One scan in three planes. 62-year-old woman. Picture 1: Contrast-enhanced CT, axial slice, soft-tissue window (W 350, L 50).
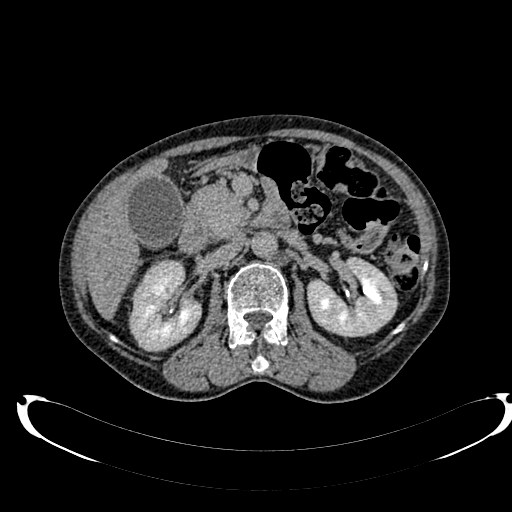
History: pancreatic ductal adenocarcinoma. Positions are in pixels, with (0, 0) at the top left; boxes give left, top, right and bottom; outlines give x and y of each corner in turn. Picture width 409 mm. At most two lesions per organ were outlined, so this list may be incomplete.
- Pancreatic head mass: 3.3 × 2.4 cm, about 80 HU; <outline>222 191 236 198 246 211 246 217 245 219 242 222 233 225 226 225 220 223 211 213 209 208 209 201 211 195 216 192</outline>
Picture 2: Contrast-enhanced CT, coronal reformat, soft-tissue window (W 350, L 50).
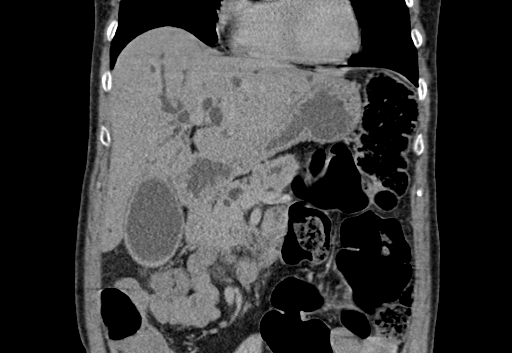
- Pancreatic head mass: 3.7 × 2.8 cm, mean 75 HU; <outline>217 208 234 208 242 212 242 218 246 223 241 233 243 234 243 237 246 244 227 244 219 242 219 237 214 235 214 232 212 231 213 228 209 223 213 216 218 214 215 212 218 210</outline>
- Hepatic lesion: 1.1 cm in long axis; <outline>232 76 236 76 242 80 240 86 237 87 233 86 229 79 232 78</outline>
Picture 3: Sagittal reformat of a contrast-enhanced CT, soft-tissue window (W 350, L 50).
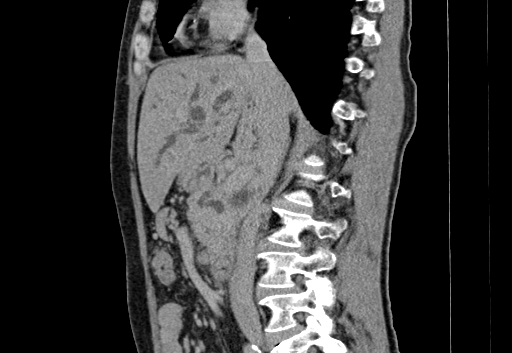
- Pancreatic head mass: 3.9 × 2.8 cm, averaging 75 HU; <outline>188 208 210 208 224 216 223 220 225 222 221 225 224 231 221 232 223 233 221 237 223 239 220 240 222 243 206 244 198 241 199 238 194 235 192 224 193 222 190 221 188 216</outline>
- Hepatic lesion: 0.9 × 0.6 cm; <box>208 75 219 82</box>
Over the whole scan the pancreatic head mass measures 3.4 × 2.4 cm across and 2.9 cm from top to bottom, about 13 mL.